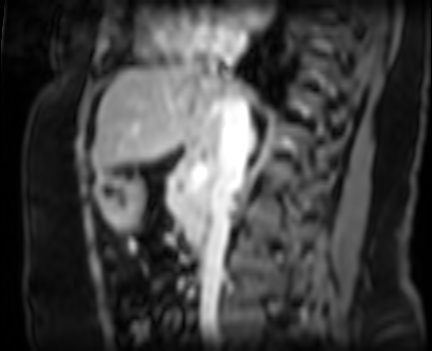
Sagittal reformat of a post-contrast fat-suppressed T1-weighted MRI.
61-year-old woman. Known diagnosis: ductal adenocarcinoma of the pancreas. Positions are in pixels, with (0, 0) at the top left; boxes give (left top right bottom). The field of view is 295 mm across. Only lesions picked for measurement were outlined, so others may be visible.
A pancreatic head mass is seen (2.6 cm in long axis); box (176 215 209 245).